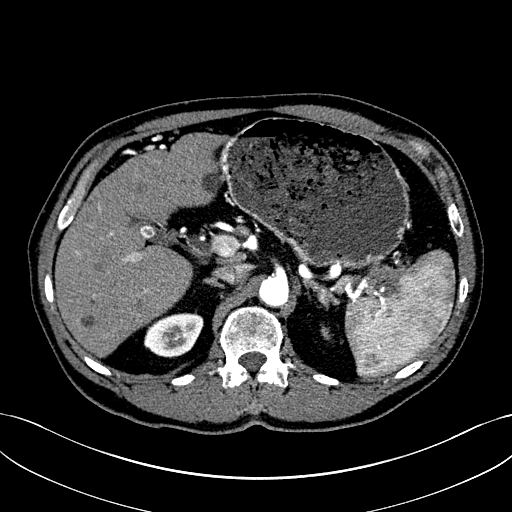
Picture 1: Axial slice of an arterial-phase CT, soft-tissue window (W 300, L 70).
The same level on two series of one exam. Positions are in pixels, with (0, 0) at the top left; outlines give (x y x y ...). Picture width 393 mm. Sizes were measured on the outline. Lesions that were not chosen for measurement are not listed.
FINDINGS: The picture shows a mass in the tail of the pancreas, 3.9 × 2.9 cm, averaging 60 HU; outline (396 259 405 262 406 269 396 299 390 301 381 301 364 291 364 286 369 273 375 266 385 261).
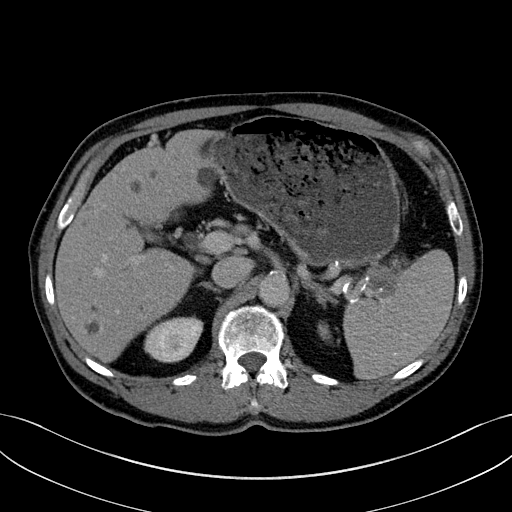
Picture 2: Axial slice of a venous-phase CT, soft-tissue window (W 400, L 90).
FINDINGS: Mass in the tail of the pancreas: 3.9 cm in long axis, mean 55 HU; outline (400 256 406 258 408 260 408 265 405 271 397 277 394 291 390 296 385 298 378 298 366 288 364 278 367 269 377 265 387 267 390 265 394 257).
Mean attenuation of the mass in the tail of the pancreas: 60 HU on picture 1 (arterial phase) and 55 HU on picture 2 (venous phase).
IMPRESSION: Pathology of the mass in the tail of the pancreas: pancreatic ductal adenocarcinoma.